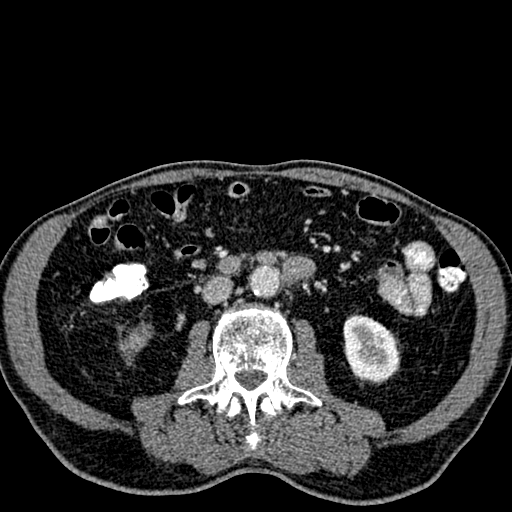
Venous-phase CT, axial slice, soft-tissue window.
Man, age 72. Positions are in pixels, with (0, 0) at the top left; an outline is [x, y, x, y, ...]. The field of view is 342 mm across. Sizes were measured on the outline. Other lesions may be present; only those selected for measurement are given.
The outer part of the outlined region in the right kidney is seen (2.6 × 1.3 cm); outline [142, 324, 149, 324, 152, 326, 153, 331, 151, 336, 144, 347, 138, 350, 123, 352, 120, 349, 120, 342, 135, 327]. A para-aortic lymph node is seen (1.5 cm in short axis); outline [291, 257, 306, 257, 313, 262, 315, 267, 313, 273, 299, 278, 287, 277, 282, 268, 283, 262].